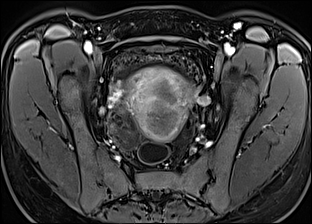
Picture 1: Post-contrast fat-suppressed T1-weighted MRI, oblique axial slice.
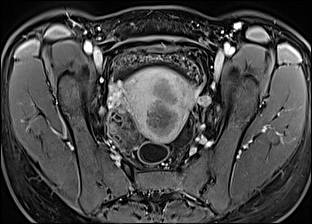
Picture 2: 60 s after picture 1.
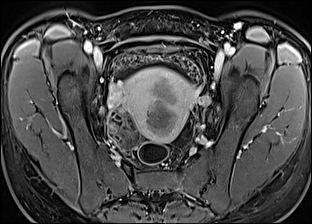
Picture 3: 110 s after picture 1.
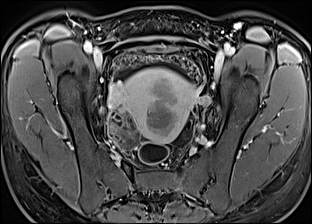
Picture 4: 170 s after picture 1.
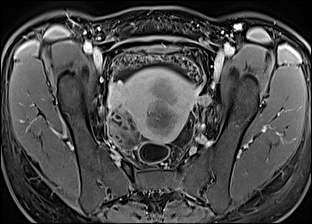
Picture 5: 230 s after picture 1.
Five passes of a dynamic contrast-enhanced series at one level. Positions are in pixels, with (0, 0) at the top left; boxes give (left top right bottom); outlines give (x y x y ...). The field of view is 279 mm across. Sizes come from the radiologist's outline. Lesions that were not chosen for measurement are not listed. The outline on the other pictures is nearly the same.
The picture shows a right iliac lymph node, 7 mm in short axis; box (98 106 105 116). Tumor-bearing uterus: 69 mm in long axis; outline (150 68 169 69 187 80 193 89 193 101 179 133 165 143 150 139 139 132 122 99 122 88 126 79). Left iliac lymph node: 12 × 12 mm; outline (203 94 210 95 211 98 211 102 206 106 201 105 199 102 199 97).
Pathology of the tumor in the uterus: endometrioid adenocarcinoma of the endometrium.